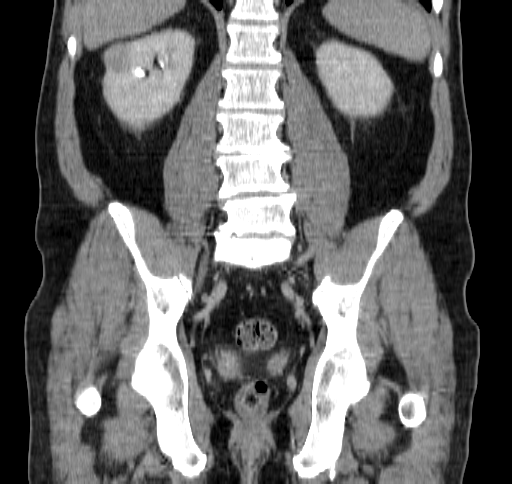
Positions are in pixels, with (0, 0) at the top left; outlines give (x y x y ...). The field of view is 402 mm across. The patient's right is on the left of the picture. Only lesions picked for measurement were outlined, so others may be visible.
The picture shows a right renal mass, 2.6 × 2.3 cm; outline (119 41 123 41 130 46 132 65 126 72 114 72 105 65 105 51 110 45).
Pathology of the right renal mass: clear cell renal cell carcinoma.
Delayed-phase CT, coronal reformat, soft-tissue window (W 350, L 50).